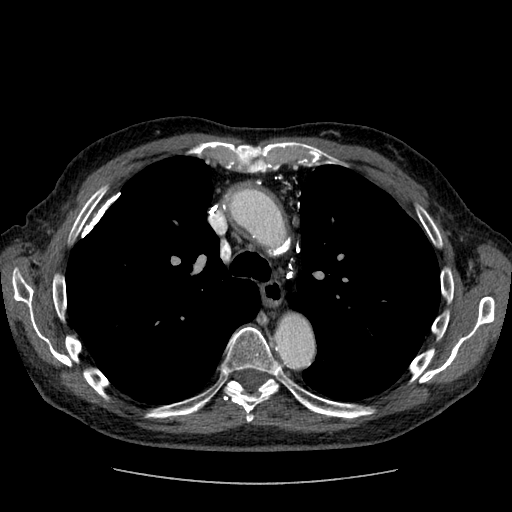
Picture 1: Contrast-enhanced CT, axial slice through the chest, soft-tissue window (W 450, L 110), mean of 5 thin slices.
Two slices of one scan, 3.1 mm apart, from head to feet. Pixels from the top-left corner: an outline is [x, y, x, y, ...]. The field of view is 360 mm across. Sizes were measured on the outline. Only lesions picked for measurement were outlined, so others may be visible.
Selected for measurement: A mediastinal lymph node is seen (11 × 4 mm); outline [231, 230, 236, 231, 242, 240, 241, 243, 239, 243, 236, 238, 230, 235].
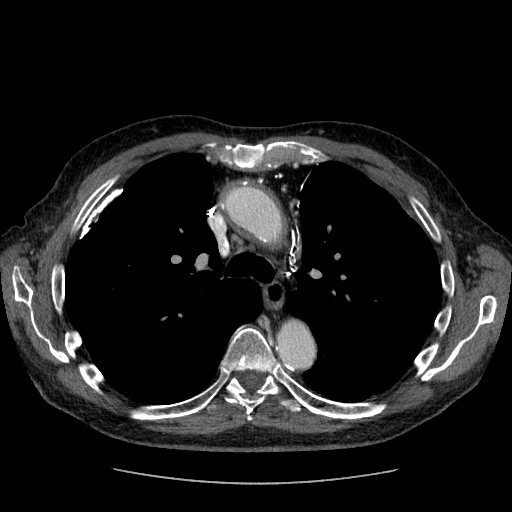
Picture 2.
The picture shows a mediastinal lymph node, 10 mm in short axis, averaging 35 HU; outline [232, 233, 237, 234, 243, 242, 241, 247, 238, 249, 233, 249, 230, 247, 231, 234].